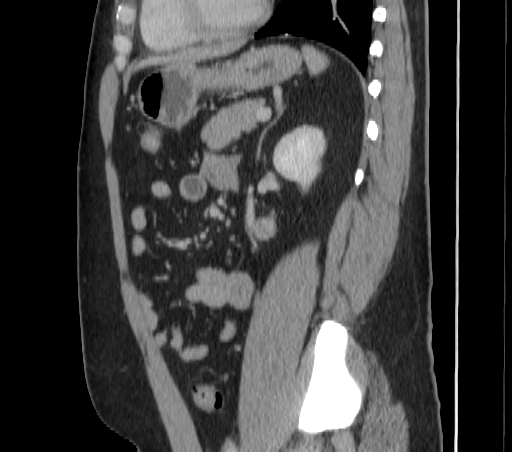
Contrast-enhanced CT, sagittal reformat, soft-tissue window.
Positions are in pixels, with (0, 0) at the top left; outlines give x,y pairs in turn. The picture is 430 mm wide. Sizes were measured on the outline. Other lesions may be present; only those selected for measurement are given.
[{"finding": "tumor in the left kidney", "details": "2.0 cm in long axis", "outline": "(264,217,271,220,275,225,271,237,262,240,256,236,253,227,257,220)"}]
Pathology of the tumor in the left kidney: renal cell carcinoma of the clear cell type.